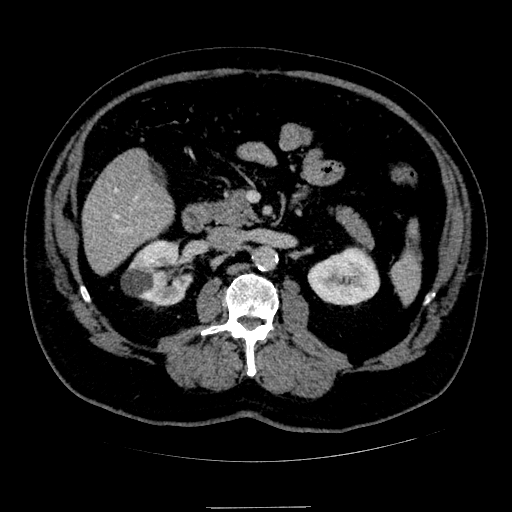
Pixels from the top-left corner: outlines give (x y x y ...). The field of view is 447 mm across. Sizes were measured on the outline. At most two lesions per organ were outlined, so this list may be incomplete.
FINDINGS:
1. A mass in the right kidney is seen (29 mm in long axis); outline (133 269 147 270 151 274 152 277 152 283 150 288 139 295 129 295 124 293 121 287 122 276 125 272).
2. The picture shows the outer part of the region outlined for the mass in the right kidney, outline (156 270 164 272 167 276 165 283 161 285 157 285 155 283 154 272).
Contrast-enhanced CT, axial slice, soft-tissue window.